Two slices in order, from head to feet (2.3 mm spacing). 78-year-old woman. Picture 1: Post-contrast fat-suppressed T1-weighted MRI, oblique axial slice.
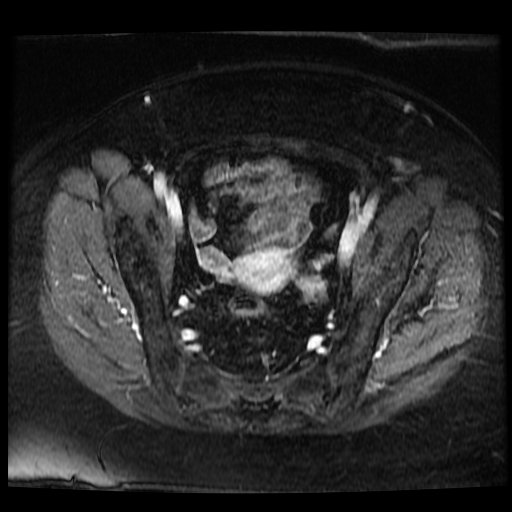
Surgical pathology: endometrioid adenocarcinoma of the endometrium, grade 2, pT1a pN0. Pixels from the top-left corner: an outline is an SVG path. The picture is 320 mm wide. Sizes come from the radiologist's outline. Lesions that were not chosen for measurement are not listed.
FINDINGS: Endometrial mass: 21 × 8 mm; outline M281 264L283 265L281 272L274 275L270 280L265 279L263 282L260 281L259 277L254 276L252 274L253 271L263 270L265 274L269 271L275 272Z.
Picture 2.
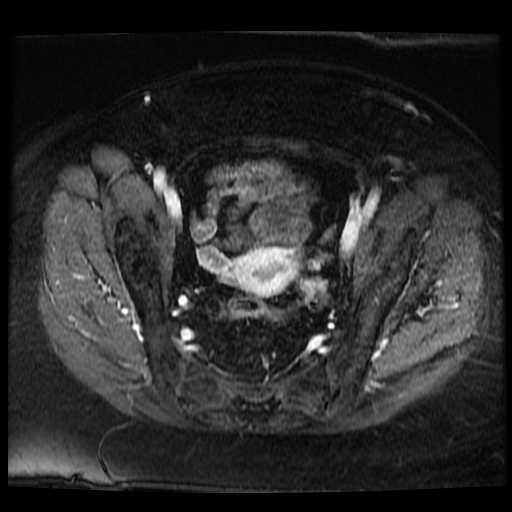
FINDINGS: The picture shows an endometrial mass, 23 × 11 mm; outline M274 261L278 264L284 263L287 264L288 267V269L287 271L282 272L278 271L274 277L271 279L270 280H265L263 283H261L257 279L253 277L252 275V270H257L260 266L265 267L268 263H271Z.